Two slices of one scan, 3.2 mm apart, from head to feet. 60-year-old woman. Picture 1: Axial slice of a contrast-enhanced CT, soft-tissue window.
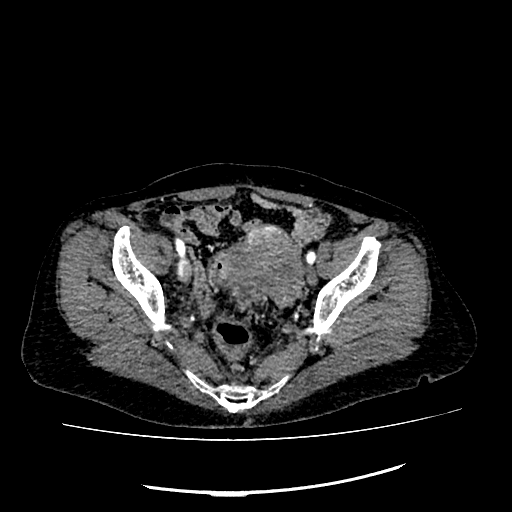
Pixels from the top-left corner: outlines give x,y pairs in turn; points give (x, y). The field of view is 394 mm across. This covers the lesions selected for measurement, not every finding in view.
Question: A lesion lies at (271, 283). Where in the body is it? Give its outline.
Answer: Pelvic mass, 64 × 52 mm; outline (246,246,297,252,302,264,302,281,292,304,281,307,271,300,243,300,227,272,225,259,228,250,233,247).
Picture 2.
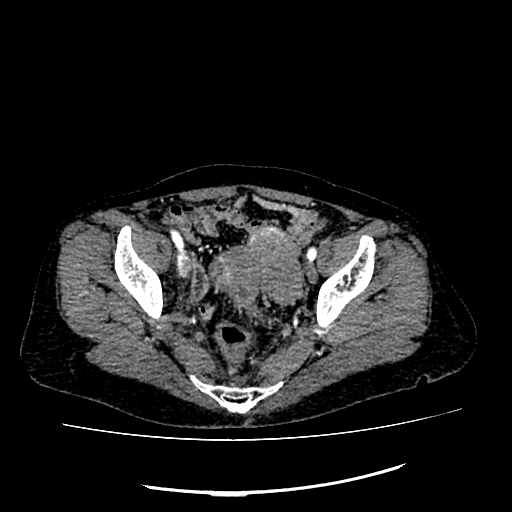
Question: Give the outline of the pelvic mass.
Answer: Outline (237,248,271,249,296,259,301,265,301,281,295,301,289,305,281,305,260,292,251,295,245,293,229,270,227,262,228,252), 64 × 41 mm.